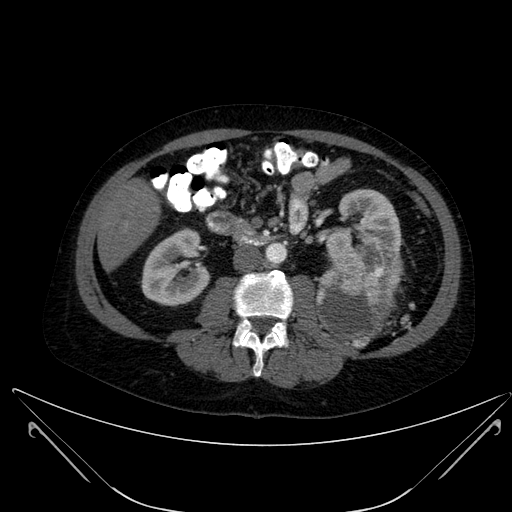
Picture 1: Contrast-enhanced CT, axial slice, soft-tissue window (W 450, L 110), mean of 3 thin slices. 426 mm wide.
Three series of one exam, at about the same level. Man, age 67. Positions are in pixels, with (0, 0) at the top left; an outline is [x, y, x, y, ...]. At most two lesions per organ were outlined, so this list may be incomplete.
- Mass in the left kidney: 88 × 65 mm, about 75 HU; outline [364, 238, 374, 238, 396, 248, 400, 256, 402, 271, 393, 305, 373, 339, 365, 341, 344, 339, 330, 332, 318, 317, 315, 298, 318, 285, 326, 271, 349, 248]
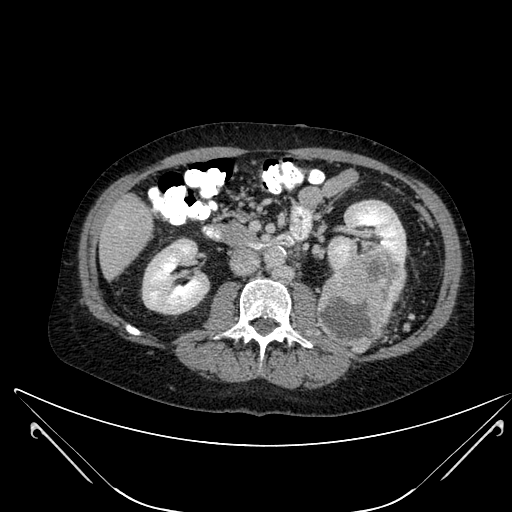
Picture 2: Axial slice of a contrast-enhanced CT (venous phase), soft-tissue window (W 350, L 50). 425 mm wide.
- Mass in the left kidney: 89 × 60 mm, about 75 HU; outline [363, 242, 376, 242, 398, 255, 405, 274, 403, 285, 384, 327, 374, 340, 363, 344, 339, 342, 322, 329, 318, 319, 317, 307, 323, 286, 335, 270, 358, 256]
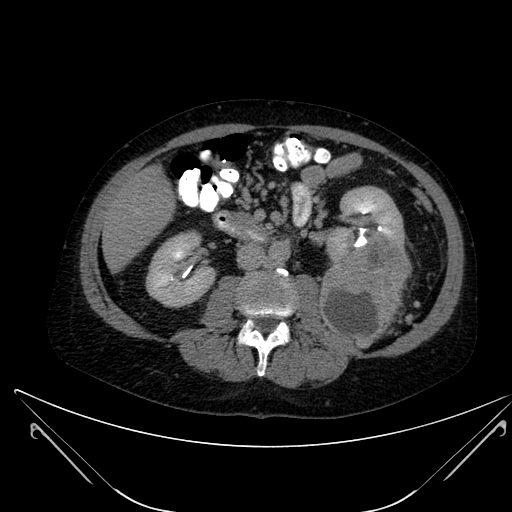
Picture 3: Axial slice of a contrast-enhanced CT (delayed phase), soft-tissue window (W 400, L 90), mean of 3 thin slices. 423 mm wide.
- Mass in the left kidney: 92 × 67 mm, mean 70 HU; outline [373, 230, 398, 241, 408, 258, 409, 272, 399, 304, 386, 329, 372, 339, 351, 339, 332, 331, 325, 324, 319, 308, 320, 288, 324, 274, 358, 234]
Mean attenuation of the mass in the left kidney: 75 HU on picture 1, 75 HU on picture 2 (venous phase) and 70 HU on picture 3 (delayed phase).
The mass in the left kidney proved to be clear cell renal cell carcinoma.